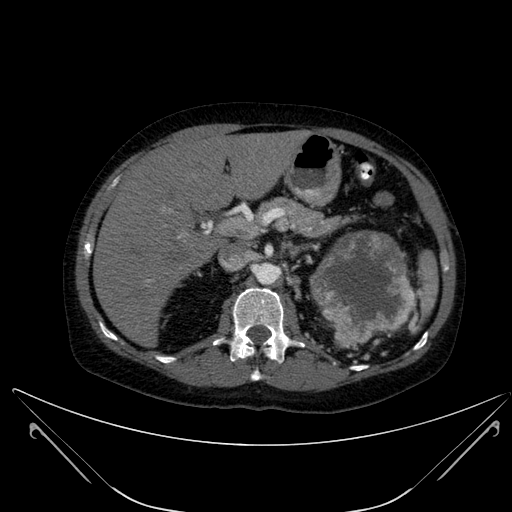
Picture 1: Axial slice of a contrast-enhanced CT, soft-tissue window (W 450, L 110), mean of 3 thin slices. 426 mm wide.
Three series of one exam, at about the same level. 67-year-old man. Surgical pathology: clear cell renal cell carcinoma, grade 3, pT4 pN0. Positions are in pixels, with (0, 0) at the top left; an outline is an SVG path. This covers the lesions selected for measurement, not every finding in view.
- Mass in the left kidney: 103 × 88 mm, about 55 HU; outline M362 230L387 234L403 252L408 280L415 295L414 305L401 326L393 330H378L362 343L349 347H339L334 342L333 328L321 314L311 293L310 276L328 248L345 234Z
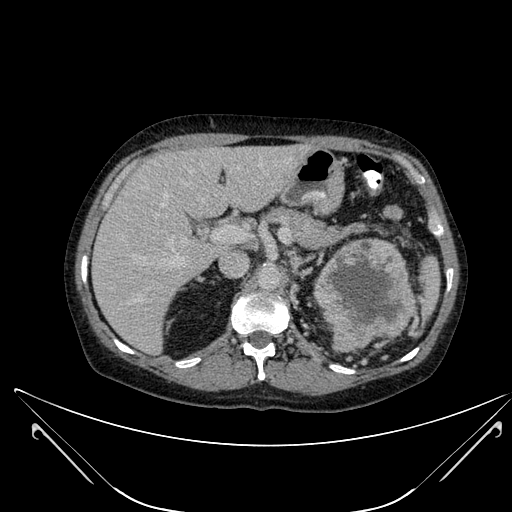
Picture 2: Axial slice of a venous-phase CT, soft-tissue window (W 350, L 50). 425 mm wide.
- Mass in the left kidney: 100 × 84 mm, mean 60 HU; outline M359 239H375L390 243L404 261L415 303L412 315L397 334H383L364 346L338 351L333 347V330L314 296L315 282L332 255L347 243Z
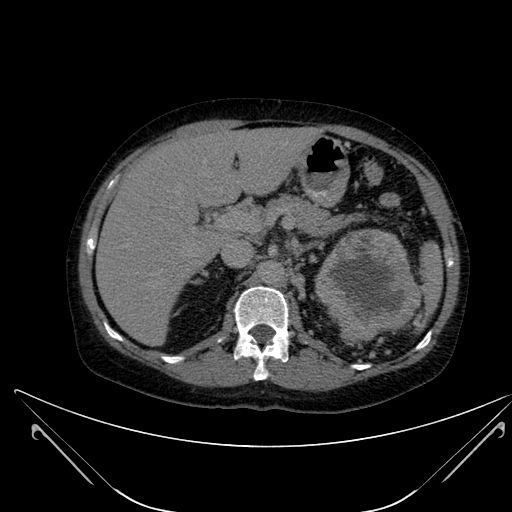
Picture 3: Axial slice of a contrast-enhanced CT (delayed phase), soft-tissue window (W 400, L 90), mean of 3 thin slices. 423 mm wide.
- Mass in the left kidney: 98 × 87 mm, averaging 50 HU; outline M364 229L384 231L394 235L406 252L420 294L418 305L411 319L403 325L379 334L368 341L346 342L341 338L339 328L317 296L315 278L331 249L345 234Z
The mass in the left kidney measures 55 HU on picture 1, 60 HU on picture 2 (venous phase) and 50 HU on picture 3 (delayed phase).